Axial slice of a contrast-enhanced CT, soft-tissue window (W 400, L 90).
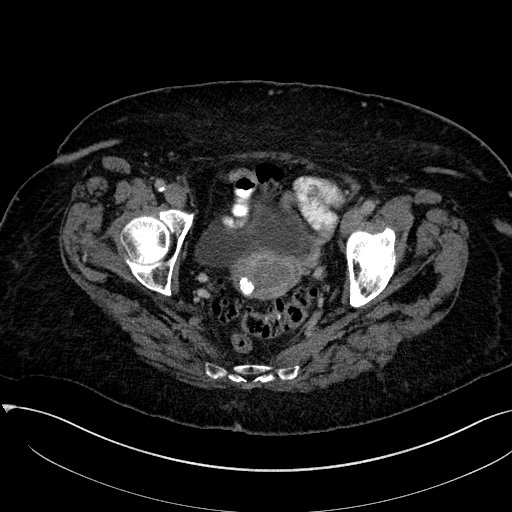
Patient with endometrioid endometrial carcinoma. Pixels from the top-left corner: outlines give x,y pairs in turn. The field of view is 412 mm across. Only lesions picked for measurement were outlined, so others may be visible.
The picture shows the uterus (wall and tumor together), 58 × 40 mm, averaging 95 HU; outline (268,250,283,253,299,261,302,272,297,283,283,294,268,299,244,296,235,287,230,273,237,257,257,251).